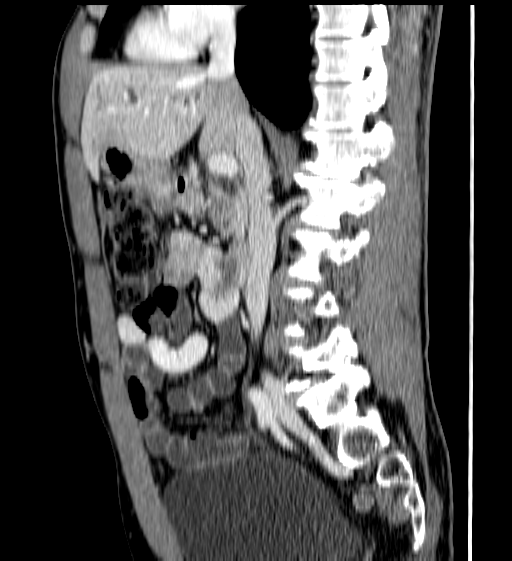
TECHNIQUE: Sagittal reformat of a CT, soft-tissue window.
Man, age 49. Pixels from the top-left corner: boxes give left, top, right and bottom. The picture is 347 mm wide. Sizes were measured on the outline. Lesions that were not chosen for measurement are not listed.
FINDINGS: The picture shows a tumor in the pancreas, 33 × 20 mm; <box>207 192 237 235</box>.